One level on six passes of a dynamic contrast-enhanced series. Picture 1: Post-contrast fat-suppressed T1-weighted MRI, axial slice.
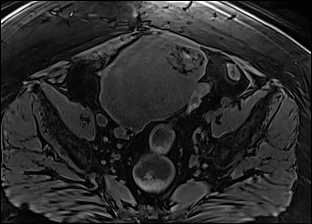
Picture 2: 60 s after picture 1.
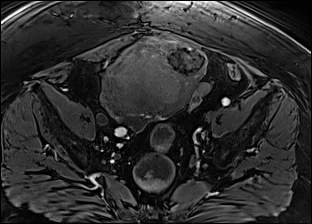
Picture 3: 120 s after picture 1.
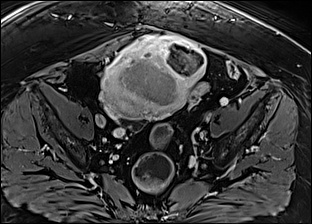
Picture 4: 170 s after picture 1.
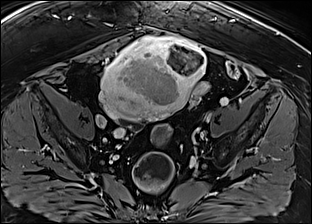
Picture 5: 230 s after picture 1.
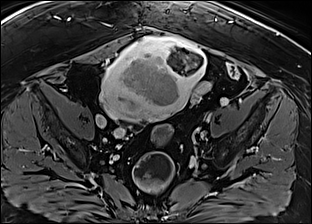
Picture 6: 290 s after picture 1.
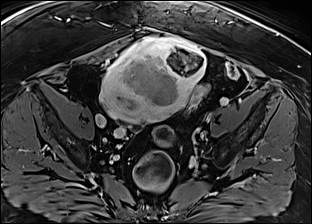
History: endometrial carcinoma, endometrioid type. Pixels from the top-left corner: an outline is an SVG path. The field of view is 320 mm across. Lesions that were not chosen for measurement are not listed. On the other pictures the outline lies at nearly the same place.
- Uterus (wall and tumor together): 119 mm in long axis; outline M170 37L201 51L206 59V68L184 107L165 119L146 124L138 133L118 125L99 102L107 68L124 49L141 38Z
Compared with picture 1, the uterus (wall and tumor together) has a signal of 1.3× on picture 2, 2.3× on picture 3, 2.4× on picture 4, 2.4× on picture 5 and 2.4× on picture 6.